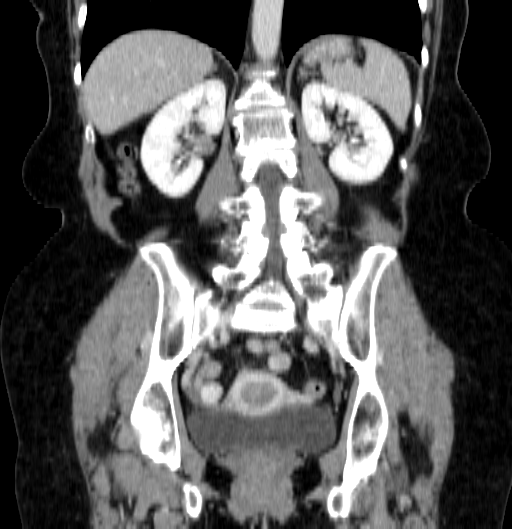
Coronal reformat of a CT, soft-tissue window (W 350, L 50).
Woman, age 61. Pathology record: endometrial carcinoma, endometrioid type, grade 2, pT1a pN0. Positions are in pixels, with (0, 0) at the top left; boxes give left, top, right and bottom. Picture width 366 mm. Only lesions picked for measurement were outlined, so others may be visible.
- Outlined region in the uterus: 4.5 cm in long axis; <box>227 369 289 419</box>